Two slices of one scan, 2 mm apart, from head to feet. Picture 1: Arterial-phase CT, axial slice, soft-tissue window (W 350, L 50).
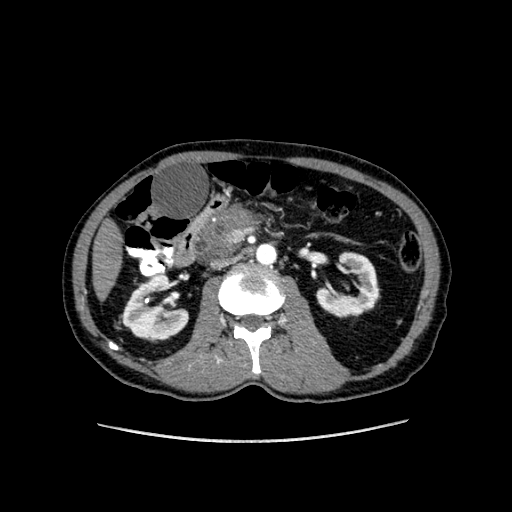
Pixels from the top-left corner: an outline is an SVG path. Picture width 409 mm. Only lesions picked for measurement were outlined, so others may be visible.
FINDINGS: Pancreatic mass: 30 mm in long axis; outline M217 241L243 246L242 251L228 256L211 257L207 255L213 243Z.
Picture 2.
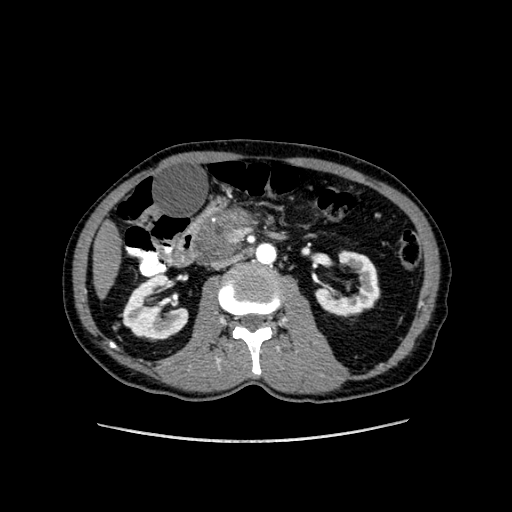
FINDINGS: The picture shows a pancreatic mass, 33 mm in long axis; outline M211 238L219 239L230 245H236L240 249L233 256L219 259H209L202 256L200 252L201 245L203 242Z.